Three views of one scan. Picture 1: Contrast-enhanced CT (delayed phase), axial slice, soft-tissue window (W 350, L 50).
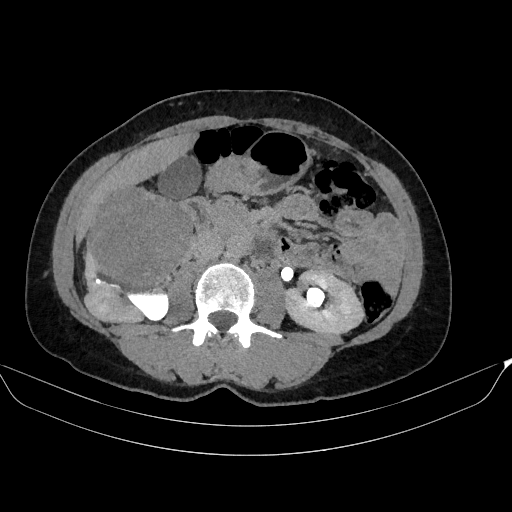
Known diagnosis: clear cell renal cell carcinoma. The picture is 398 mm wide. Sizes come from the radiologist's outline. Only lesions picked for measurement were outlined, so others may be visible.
Mass in the right kidney: 85 mm in long axis, about 45 HU.
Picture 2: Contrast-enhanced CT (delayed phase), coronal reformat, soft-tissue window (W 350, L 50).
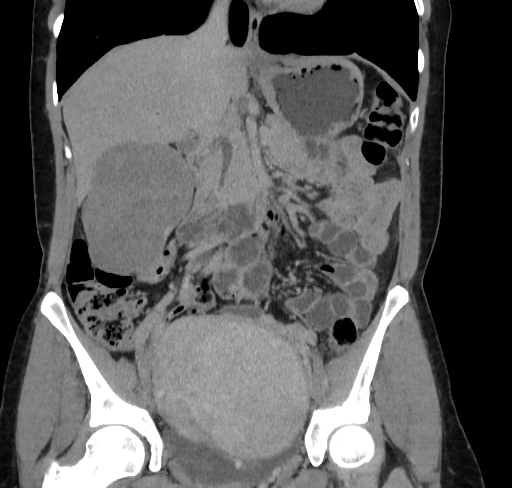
Mass in the right kidney: 111 × 81 mm, about 40 HU.
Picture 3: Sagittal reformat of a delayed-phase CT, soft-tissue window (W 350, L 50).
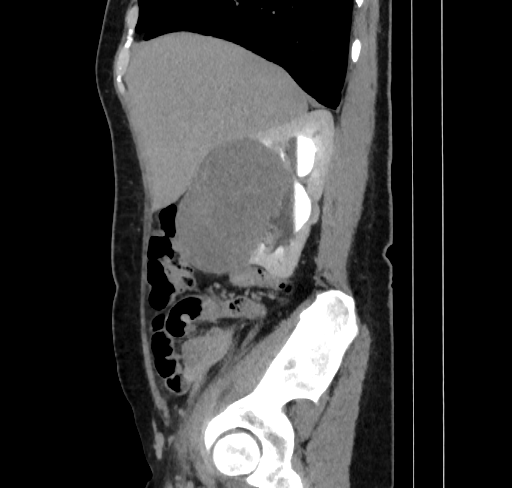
A mass in the right kidney is seen (112 × 72 mm, averaging 40 HU). The outer part of the right renal lesion is seen (11 × 9 mm).
Over the whole scan the mass in the right kidney measures 85 × 80 × 110 mm (long axis, short axis, height), about 360 mL. Pathologic stage pT2b, which fits its size.